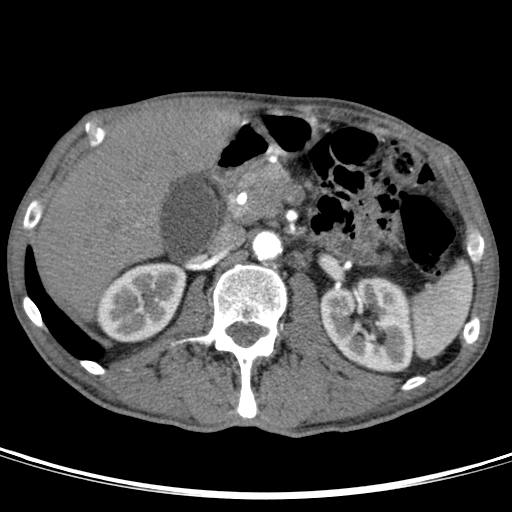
Picture 1: Arterial-phase CT, axial slice, soft-tissue window (W 350, L 50), mean of 3 thin slices.
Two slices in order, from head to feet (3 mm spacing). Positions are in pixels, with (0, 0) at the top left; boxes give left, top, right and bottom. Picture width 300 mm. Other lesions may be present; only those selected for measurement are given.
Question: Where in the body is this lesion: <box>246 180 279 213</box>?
Answer: Pancreatic mass, 21 mm in long axis, averaging 60 HU.
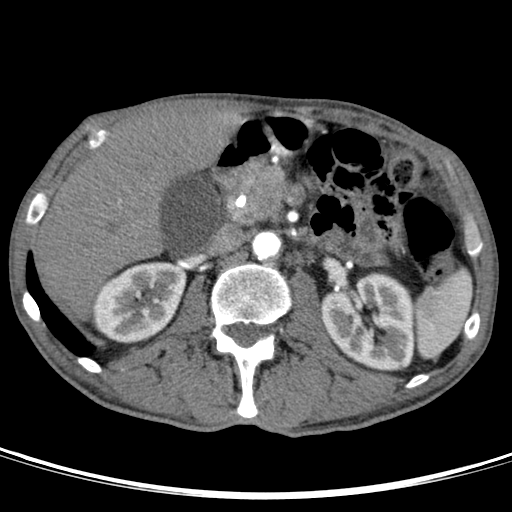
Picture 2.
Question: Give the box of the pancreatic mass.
Answer: <box>244 181 274 213</box>, 20 mm in long axis, about 70 HU.
Tissue diagnosis of the pancreatic mass: ductal adenocarcinoma of the pancreas.